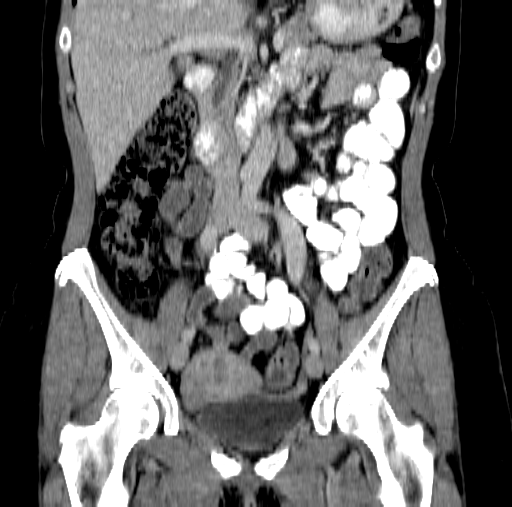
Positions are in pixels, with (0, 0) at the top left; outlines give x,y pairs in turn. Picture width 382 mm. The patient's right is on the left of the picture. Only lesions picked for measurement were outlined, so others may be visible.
FINDINGS: Tumor-bearing uterus: 6.2 cm in long axis; outline (210,346,215,350,232,351,257,371,262,384,261,393,249,393,230,401,212,401,195,413,185,409,180,392,187,363,198,351).
IMPRESSION: Tissue diagnosis of the tumor in the uterus: endometrioid endometrial carcinoma.
Coronal reformat of a contrast-enhanced CT, soft-tissue window.